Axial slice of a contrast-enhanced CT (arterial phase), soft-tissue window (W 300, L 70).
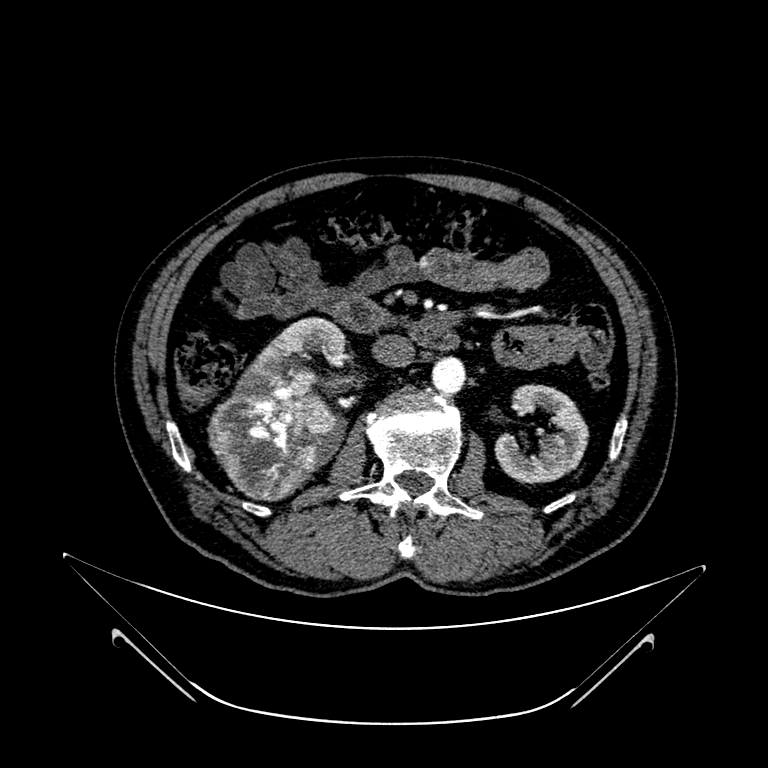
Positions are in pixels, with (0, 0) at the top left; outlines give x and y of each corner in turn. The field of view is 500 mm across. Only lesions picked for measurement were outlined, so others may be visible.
The picture shows the outlined region in the right kidney, 9.4 cm in long axis; <outline>268 356 290 358 311 368 318 380 317 391 333 411 346 418 347 423 342 442 333 457 295 491 275 499 255 498 239 491 218 461 210 444 208 432 210 418 215 408 230 393 251 363</outline>. A left renal mass is seen (1.8 × 1.6 cm); <outline>552 433 561 436 564 440 566 447 564 453 556 457 549 458 544 457 541 454 539 447 539 442 541 437 544 435</outline>.